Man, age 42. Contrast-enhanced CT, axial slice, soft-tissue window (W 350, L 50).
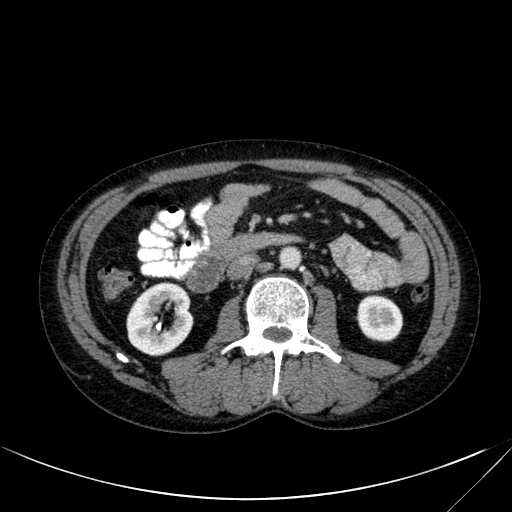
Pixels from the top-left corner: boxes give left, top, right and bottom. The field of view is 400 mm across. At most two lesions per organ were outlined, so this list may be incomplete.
A retroperitoneal lymph node is seen (0.8 cm in short axis, about 55 HU); <box>256 262 274 273</box>.